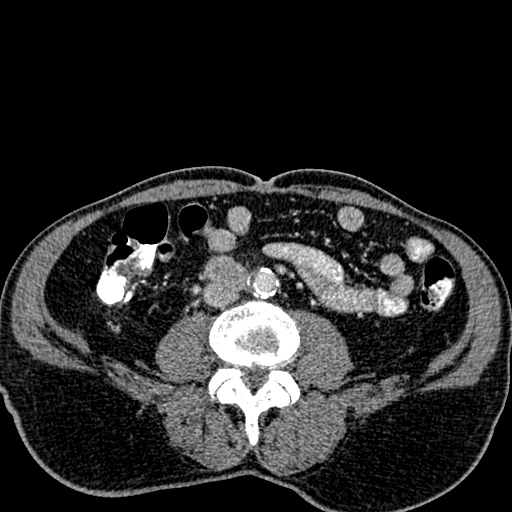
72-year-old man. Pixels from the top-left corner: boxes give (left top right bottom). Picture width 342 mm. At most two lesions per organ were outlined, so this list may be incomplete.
- Para-aortic lymph node: 31 × 20 mm, about 85 HU; box (204 256 246 290)
Contrast-enhanced CT (venous phase), axial slice, soft-tissue window (W 360, L 60).